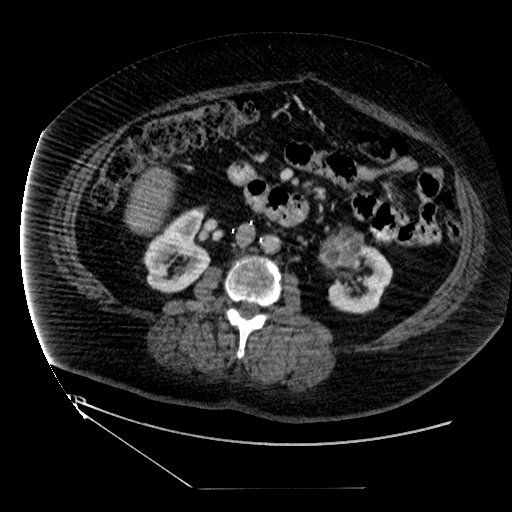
Picture 1: Axial slice of a contrast-enhanced CT, soft-tissue window (W 400, L 90).
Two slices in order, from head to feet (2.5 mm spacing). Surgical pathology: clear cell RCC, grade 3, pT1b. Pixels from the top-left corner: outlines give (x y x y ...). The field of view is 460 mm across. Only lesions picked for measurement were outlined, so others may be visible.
[{"finding": "tumor in the left kidney", "details": "46 × 33 mm", "outline": "(345 227 350 227 361 232 363 241 354 263 346 267 330 268 320 263 318 257 320 247 324 239 329 234)"}]
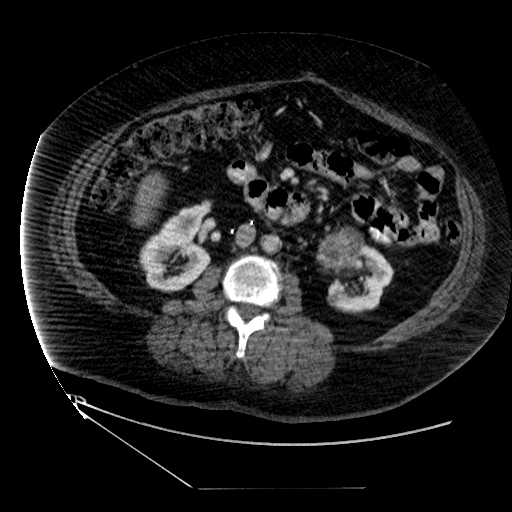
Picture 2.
[{"finding": "tumor in the left kidney", "details": "47 mm in long axis", "outline": "(343 227 351 227 361 232 363 240 362 247 358 257 350 267 341 270 329 270 319 264 317 259 317 250 328 235)"}]